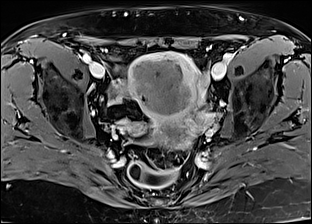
Picture 1: Axial slice of a post-contrast fat-suppressed T1-weighted MRI.
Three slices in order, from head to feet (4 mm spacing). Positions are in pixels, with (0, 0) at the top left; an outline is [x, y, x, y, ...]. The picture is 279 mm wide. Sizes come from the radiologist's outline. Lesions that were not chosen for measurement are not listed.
- Uterus with the tumor inside it: 68 × 64 mm; outline [178, 52, 191, 58, 197, 69, 196, 96, 191, 107, 181, 117, 169, 121, 156, 121, 149, 118, 131, 97, 128, 88, 128, 67, 134, 59, 144, 54]
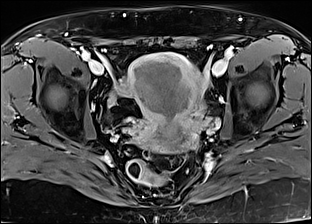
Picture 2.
- Uterus with the tumor inside it: 69 × 64 mm; outline [175, 52, 190, 61, 198, 71, 193, 107, 186, 118, 177, 121, 153, 122, 143, 116, 131, 93, 127, 77, 132, 61, 145, 54]
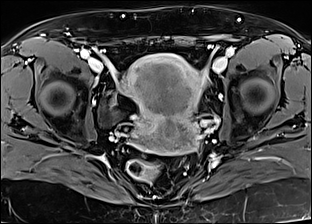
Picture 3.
- Uterus with the tumor inside it: 68 mm in long axis; outline [172, 53, 182, 57, 195, 68, 199, 83, 189, 115, 178, 120, 154, 120, 143, 117, 127, 82, 128, 70, 135, 61, 148, 55]
The tumor in the uterus proved to be endometrial carcinoma, endometrioid type.